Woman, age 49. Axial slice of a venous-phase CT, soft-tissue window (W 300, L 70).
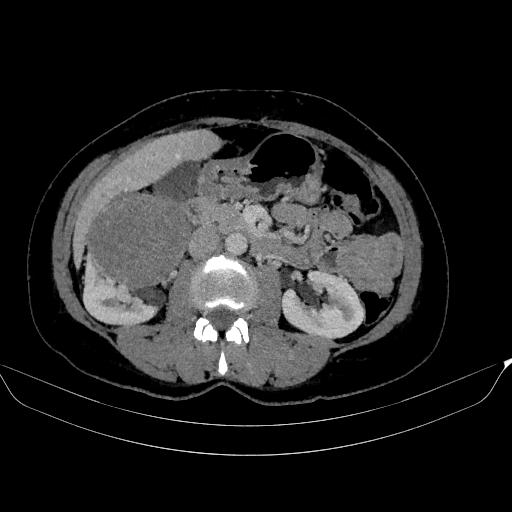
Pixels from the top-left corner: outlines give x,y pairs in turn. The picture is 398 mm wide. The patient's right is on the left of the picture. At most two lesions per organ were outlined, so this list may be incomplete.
- Tumor in the right kidney: 81 × 77 mm, mean 55 HU; outline (139,191,167,199,182,208,188,222,189,235,182,256,164,278,150,286,133,287,106,275,97,268,89,251,88,232,93,216,107,199,122,192)
The tumor in the right kidney proved to be renal cell carcinoma of the clear cell type.